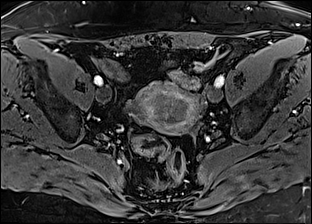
Picture 1: Post-contrast fat-suppressed T1-weighted MRI, axial slice.
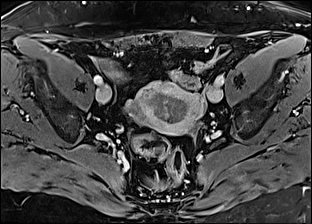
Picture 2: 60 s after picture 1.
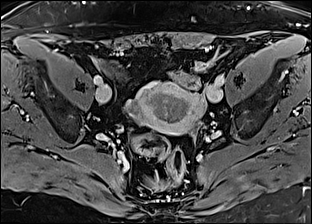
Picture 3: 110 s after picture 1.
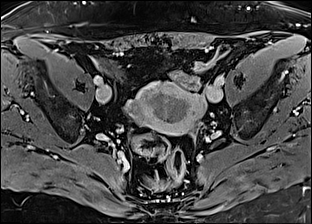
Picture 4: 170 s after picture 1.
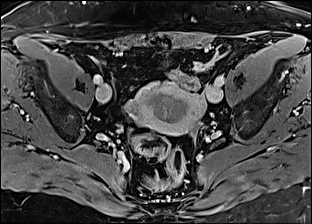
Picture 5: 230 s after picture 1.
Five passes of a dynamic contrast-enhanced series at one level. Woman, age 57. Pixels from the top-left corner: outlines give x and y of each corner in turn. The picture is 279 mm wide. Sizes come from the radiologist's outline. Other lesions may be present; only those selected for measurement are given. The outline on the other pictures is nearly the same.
FINDINGS: The tumor-bearing uterus is seen (73 × 48 mm); <outline>157 81 170 82 186 92 201 95 206 107 199 121 187 132 172 135 137 124 126 110 126 104 135 98 142 86</outline>.
Signal of the tumor-bearing uterus, relative to picture 1: 1.3× on picture 2, 1.3× on picture 3, 1.3× on picture 4 and 1.3× on picture 5.
IMPRESSION: Pathology of the tumor in the uterus: endometrial carcinoma, endometrioid type.